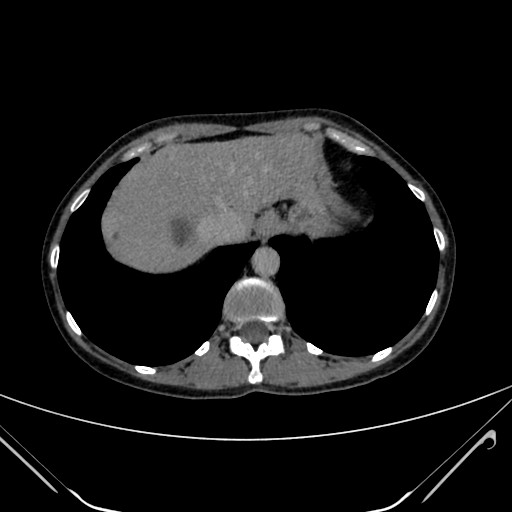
Picture 1: Contrast-enhanced CT, axial slice, soft-tissue window (W 400, L 90).
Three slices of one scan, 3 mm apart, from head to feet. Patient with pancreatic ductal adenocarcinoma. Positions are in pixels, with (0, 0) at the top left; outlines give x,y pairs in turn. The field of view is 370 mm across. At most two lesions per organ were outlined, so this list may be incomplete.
A mass in the liver is seen (27 × 23 mm, about 40 HU); outline (182,212,191,212,198,219,198,236,195,243,187,247,176,246,171,242,169,236,169,223,171,218,176,213).
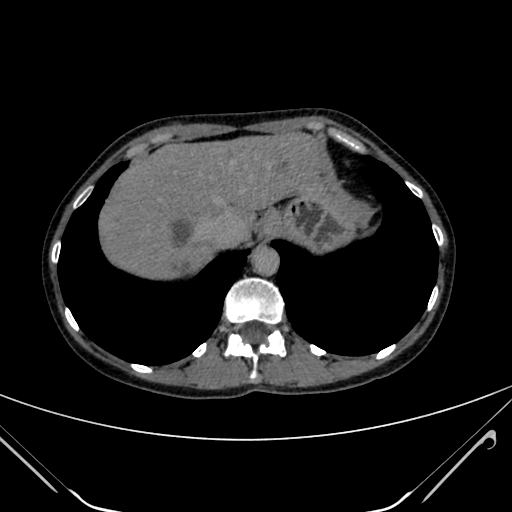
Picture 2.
Mass in the liver: 27 × 23 mm, mean 40 HU; outline (178,213,188,213,192,214,196,220,196,238,187,247,183,248,175,247,168,238,167,223,173,215). Hepatic lesion: 15 × 13 mm, about 45 HU; outline (178,258,184,258,191,263,192,270,188,274,176,274,173,271,173,262).
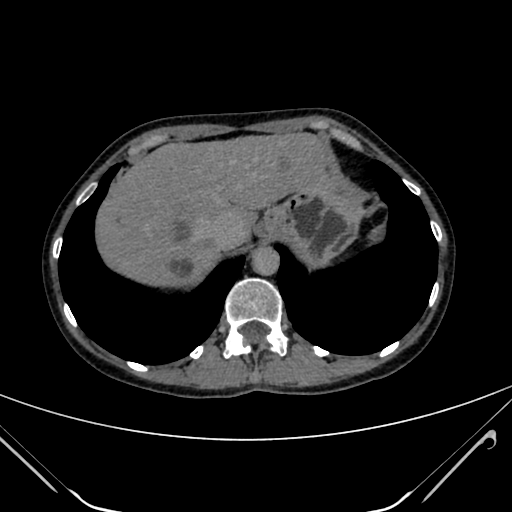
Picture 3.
Hepatic lesion: 20 × 18 mm, about 20 HU; outline (177,256,186,256,191,259,194,266,194,271,192,275,184,279,177,279,175,278,171,274,169,269,169,262,170,259). The picture shows a mass in the liver, 21 mm in long axis, averaging 40 HU; outline (177,217,187,217,193,223,195,233,193,239,187,243,176,243,172,238,172,222).